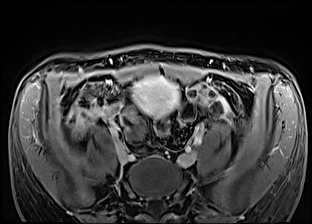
Oblique axial slice of a post-contrast fat-suppressed T1-weighted MRI.
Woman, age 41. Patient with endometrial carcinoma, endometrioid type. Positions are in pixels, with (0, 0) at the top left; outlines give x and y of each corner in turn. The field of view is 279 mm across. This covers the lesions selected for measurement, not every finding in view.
The outer part of the uterus is seen (42 mm in long axis); <outline>161 76 175 85 178 90 178 101 174 109 163 115 150 115 144 113 137 107 133 100 133 91 137 82 144 78</outline>.